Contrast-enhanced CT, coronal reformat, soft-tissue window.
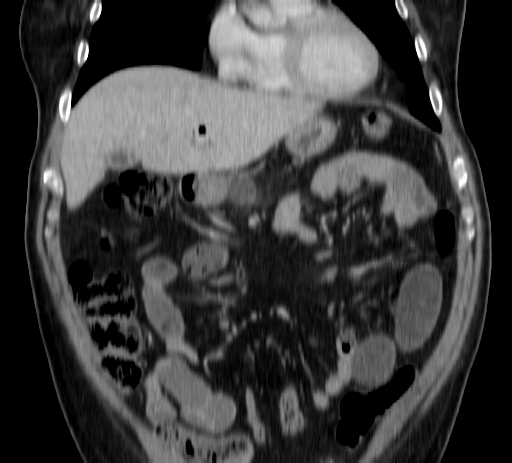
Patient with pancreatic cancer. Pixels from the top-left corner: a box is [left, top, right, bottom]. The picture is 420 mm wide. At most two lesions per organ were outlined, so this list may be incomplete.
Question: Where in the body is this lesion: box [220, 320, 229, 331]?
Answer: Mesenteric lymph node, 11 × 9 mm.
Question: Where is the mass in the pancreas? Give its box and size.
Answer: Box [230, 177, 255, 203], 26 × 21 mm.